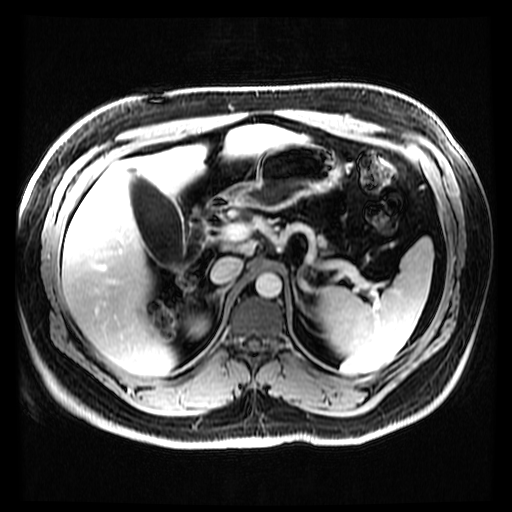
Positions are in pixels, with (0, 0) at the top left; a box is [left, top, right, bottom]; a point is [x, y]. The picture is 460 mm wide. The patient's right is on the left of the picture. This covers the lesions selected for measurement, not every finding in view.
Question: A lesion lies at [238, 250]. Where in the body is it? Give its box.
Answer: Retroperitoneal lymph node, 1.3 cm in short axis; box [218, 240, 256, 255].
Post-contrast fat-suppressed T1-weighted MRI, axial slice.